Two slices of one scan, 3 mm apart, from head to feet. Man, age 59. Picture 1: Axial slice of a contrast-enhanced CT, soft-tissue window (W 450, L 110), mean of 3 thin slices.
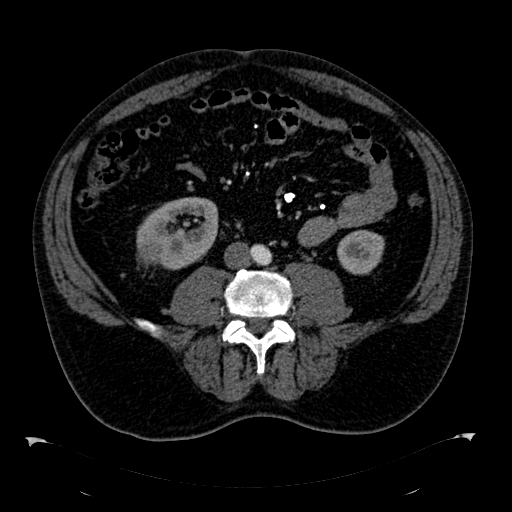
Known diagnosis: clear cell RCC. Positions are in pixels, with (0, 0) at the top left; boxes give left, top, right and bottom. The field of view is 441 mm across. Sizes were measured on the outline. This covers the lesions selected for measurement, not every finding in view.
FINDINGS: The edge of the tumor in the right kidney is seen (28 mm in long axis); <box>136 236 164 266</box>.
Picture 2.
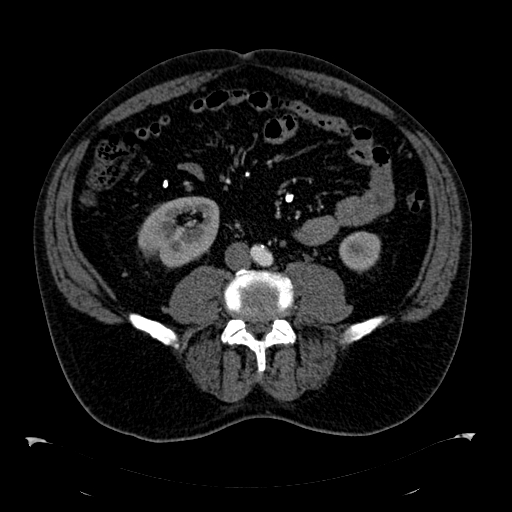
FINDINGS: The edge of the tumor in the right kidney is seen (18 × 16 mm); <box>140 239 160 257</box>.